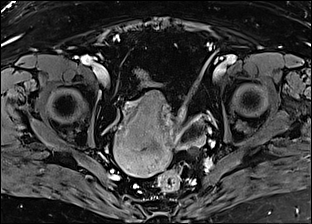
Picture 1: Post-contrast fat-suppressed T1-weighted MRI, axial slice.
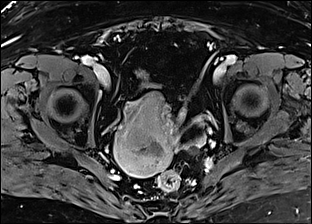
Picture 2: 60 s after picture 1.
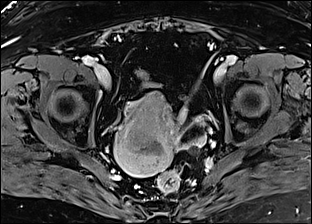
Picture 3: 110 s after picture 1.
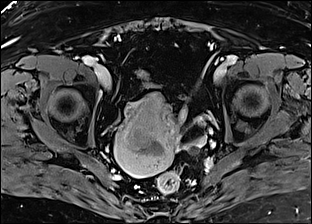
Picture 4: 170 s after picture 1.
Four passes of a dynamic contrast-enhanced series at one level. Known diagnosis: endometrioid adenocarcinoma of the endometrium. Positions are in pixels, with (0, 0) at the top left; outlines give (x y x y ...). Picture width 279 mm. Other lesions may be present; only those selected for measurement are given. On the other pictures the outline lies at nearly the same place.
The uterus with the tumor inside it is seen (8.0 × 5.5 cm); outline (157 91 162 93 169 107 174 126 172 162 166 169 153 175 134 177 121 169 115 159 113 148 116 130 125 118 127 102).